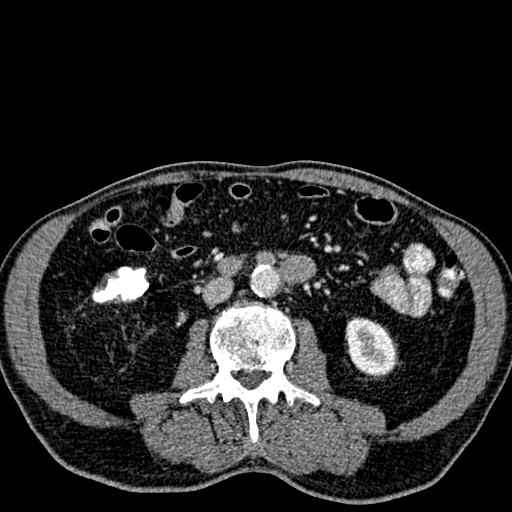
Picture 1: Axial slice of a venous-phase CT, soft-tissue window (W 360, L 60).
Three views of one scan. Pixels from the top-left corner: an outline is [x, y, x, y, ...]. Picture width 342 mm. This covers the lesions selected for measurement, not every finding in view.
- Para-aortic lymph node (no. 1): 18 mm in short axis, averaging 80 HU; outline [301, 255, 309, 257, 314, 260, 316, 267, 315, 274, 312, 277, 302, 281, 289, 282, 281, 274, 281, 264, 283, 260, 289, 257]
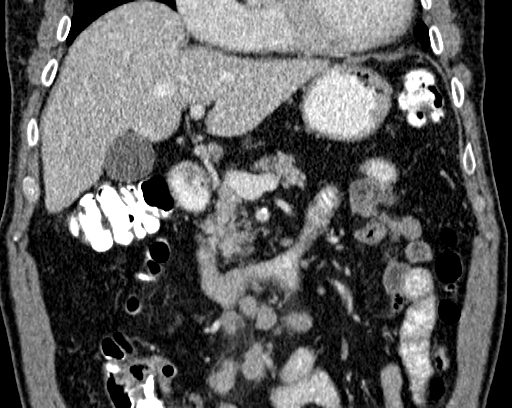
Picture 2: Coronal reformat of a contrast-enhanced CT (venous phase), soft-tissue window (W 360, L 60).
| Finding | Details | Position |
|---|---|---|
| Para-aortic lymph node (no. 2) | 24 × 18 mm, about 95 HU | outline [224, 359, 230, 359, 234, 363, 236, 370, 234, 385, 226, 393, 218, 393, 209, 385, 209, 377, 212, 372, 219, 371] |
| Para-aortic lymph node (no. 1) | 18 × 15 mm, mean 80 HU | outline [300, 311, 308, 313, 311, 319, 311, 326, 304, 332, 296, 332, 288, 328, 286, 323, 288, 313] |
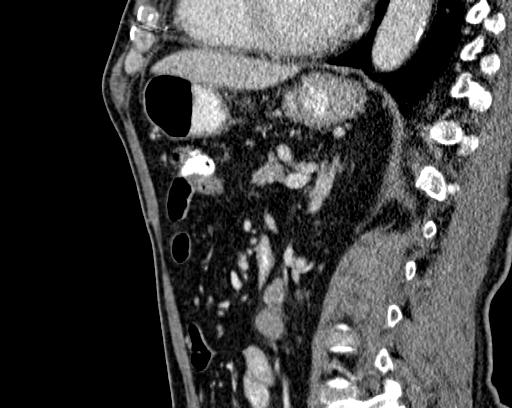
Picture 3: Venous-phase CT, sagittal reformat, soft-tissue window (W 360, L 60).
- Para-aortic lymph node (no. 1): 22 × 18 mm, mean 80 HU; outline [262, 309, 269, 309, 281, 318, 283, 330, 277, 337, 266, 337, 257, 330, 255, 325, 257, 313]
In three dimensions the para-aortic lymph node (no. 1) is 24 × 18 × 19 mm (long axis, short axis, height), with a volume near 4.5 mL.